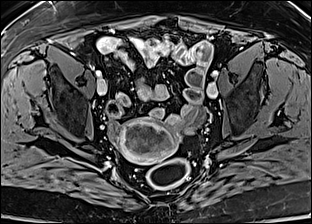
Picture 1: Post-contrast fat-suppressed T1-weighted MRI, axial slice. 279 mm wide.
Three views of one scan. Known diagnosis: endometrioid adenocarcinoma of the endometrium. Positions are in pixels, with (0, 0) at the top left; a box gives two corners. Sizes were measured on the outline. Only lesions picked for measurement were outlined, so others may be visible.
The uterus with the tumor inside it is seen (56 mm in long axis); box x1=119 y1=118 x2=181 y2=164.
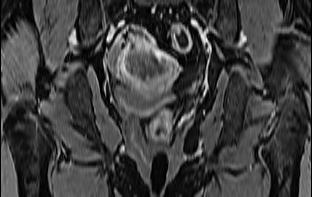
Picture 2: Coronal reformat of a post-contrast fat-suppressed T1-weighted MRI. 279 mm wide.
The uterus with the tumor inside it is seen (58 × 46 mm); box x1=117 y1=38 x2=180 y2=95.
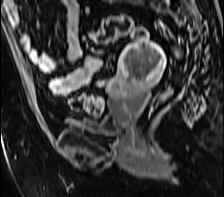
Picture 3: Sagittal reformat of a post-contrast fat-suppressed T1-weighted MRI. 200 mm wide.
The uterus with the tumor inside it is seen (64 × 43 mm); box x1=105 y1=38 x2=165 y2=100.
In three dimensions the uterus with the tumor inside it is 56 × 42 mm across and 56 mm from top to bottom, with a volume near 64 mL.